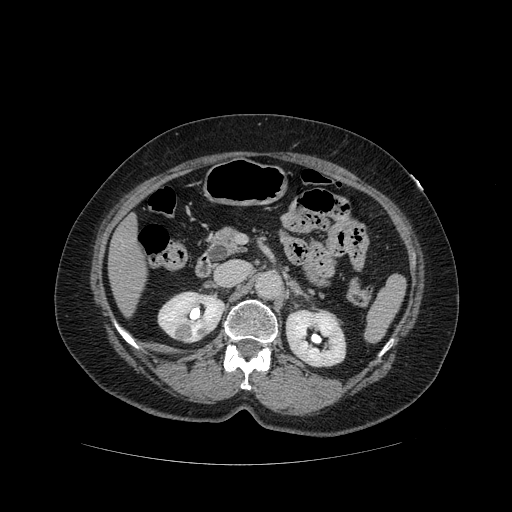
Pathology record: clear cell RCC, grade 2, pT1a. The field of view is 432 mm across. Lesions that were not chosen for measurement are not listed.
FINDINGS: Tumor in the right kidney: 16 × 16 mm, mean 80 HU.
Axial slice of a delayed-phase CT, soft-tissue window (W 400, L 50).